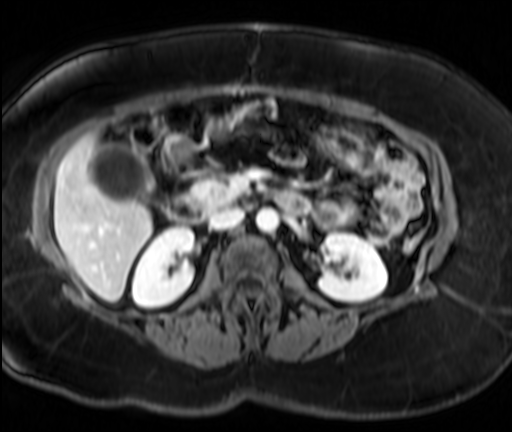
Picture 1: Post-contrast fat-suppressed T1-weighted MRI, axial slice.
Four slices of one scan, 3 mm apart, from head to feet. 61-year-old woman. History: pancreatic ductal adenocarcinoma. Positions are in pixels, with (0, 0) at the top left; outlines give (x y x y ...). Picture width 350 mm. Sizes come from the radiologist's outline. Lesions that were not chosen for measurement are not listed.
Measured lesion:
- Pancreatic head mass: 28 mm in long axis; outline (205 181 223 183 227 185 231 197 230 201 227 205 221 207 208 206 193 196 192 187 195 184)
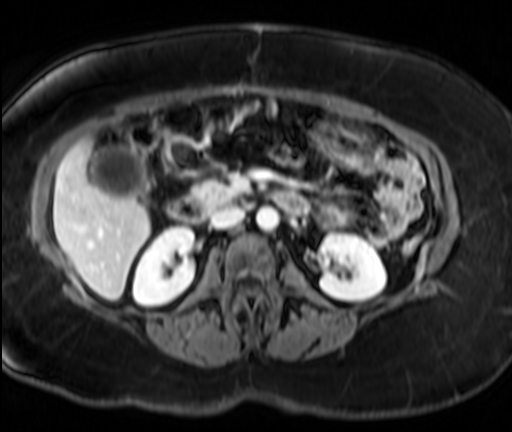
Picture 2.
- Pancreatic head mass: 27 × 17 mm; outline (213 183 227 188 230 194 230 200 222 206 210 207 194 196 192 190 199 185)
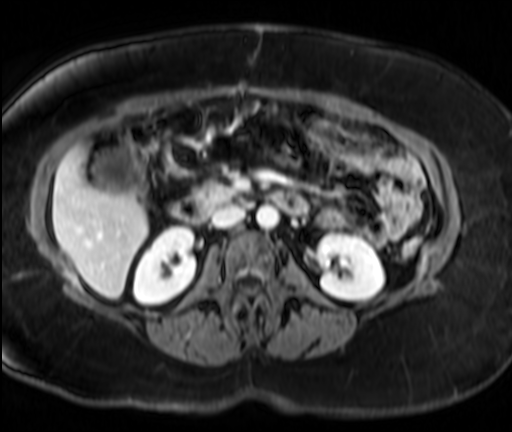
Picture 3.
- Pancreatic head mass: 25 × 15 mm; outline (213 181 226 185 230 190 232 195 232 199 231 201 226 203 221 204 212 203 199 198 197 193 202 185 207 182)
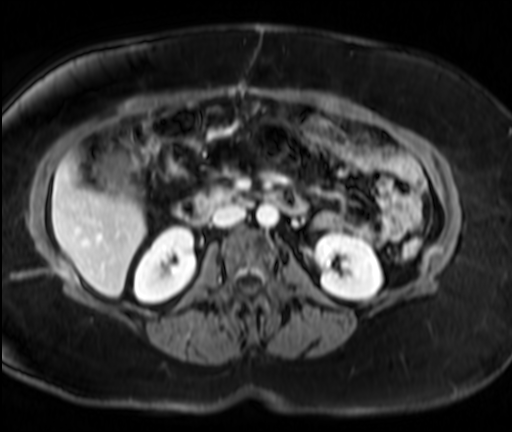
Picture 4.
- Outer part of the pancreatic head mass: 18 × 12 mm; outline (213 186 220 186 229 189 232 194 232 198 230 201 227 202 214 202 208 198 208 191)